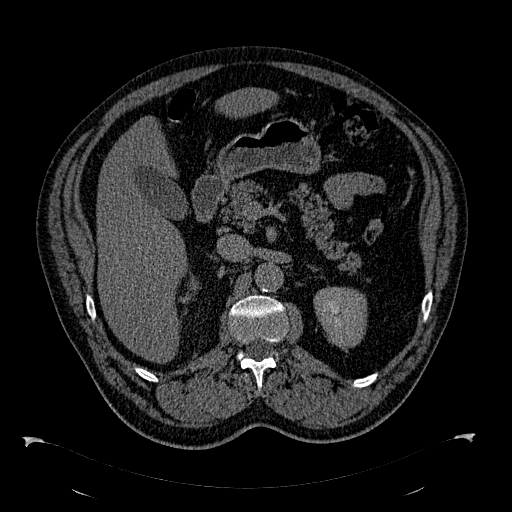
Picture 1: Contrast-enhanced CT (delayed phase), axial slice, soft-tissue window (W 450, L 110).
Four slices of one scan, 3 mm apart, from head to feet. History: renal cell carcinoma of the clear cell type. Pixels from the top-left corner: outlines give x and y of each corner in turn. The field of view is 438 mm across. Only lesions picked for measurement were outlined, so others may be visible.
The outer part of the tumor in the right kidney is seen (1.4 × 1.3 cm); <outline>190 279 196 279 200 284 199 291 194 293 188 293 186 287 186 281</outline>.
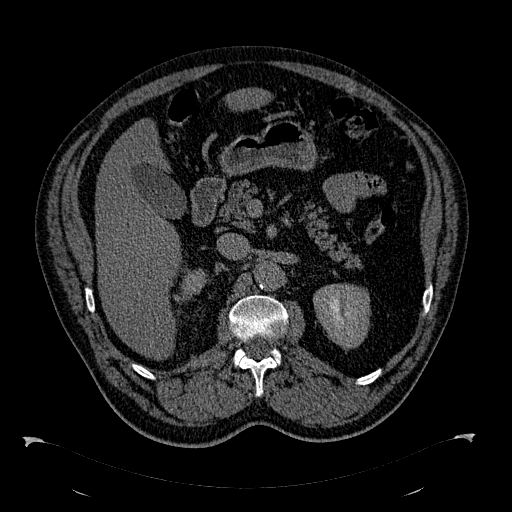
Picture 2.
The picture shows the outer part of the tumor in the right kidney, 2.6 × 2.1 cm; <outline>191 269 201 270 205 276 205 285 203 290 194 296 184 295 180 289 182 275</outline>.
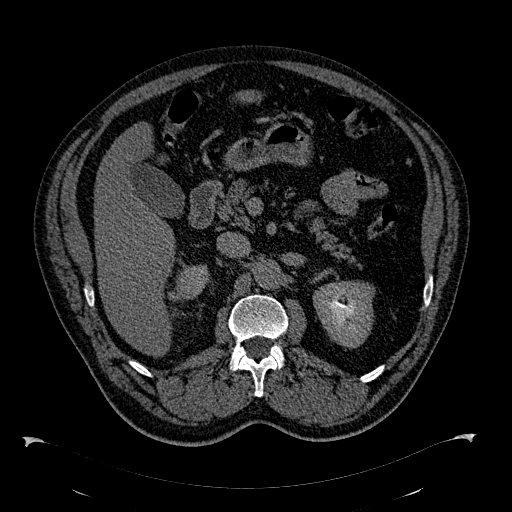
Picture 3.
The edge of the tumor in the right kidney is seen (3.4 × 2.7 cm); <outline>192 265 204 266 208 270 209 279 203 292 193 297 182 297 177 295 174 288 174 280 178 271</outline>.
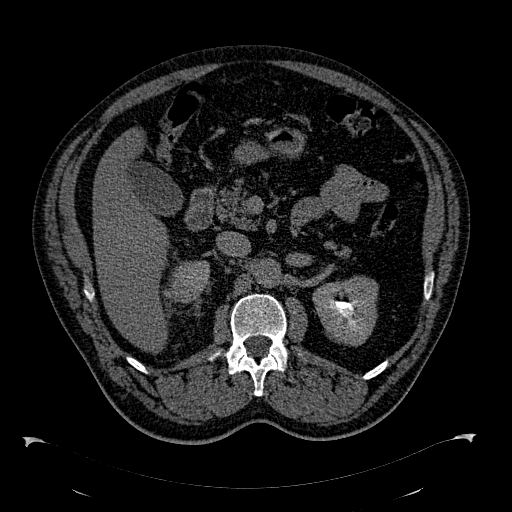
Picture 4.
The edge of the tumor in the right kidney is seen (4.4 × 3.1 cm); <outline>203 260 206 261 210 266 210 274 202 295 190 302 179 302 173 300 170 294 169 284 175 267 179 264 188 261</outline>.